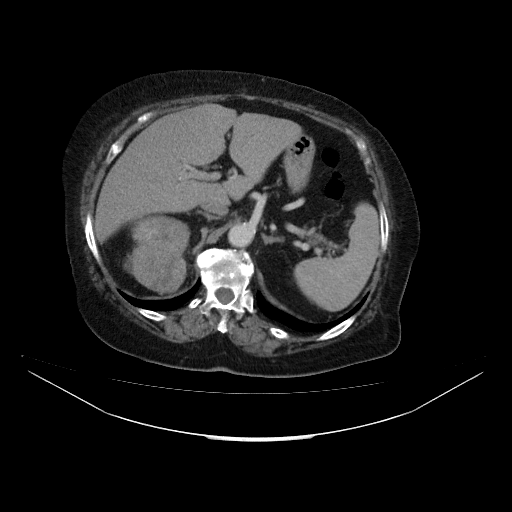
Picture 1: Axial slice of a contrast-enhanced CT, soft-tissue window (W 400, L 50).
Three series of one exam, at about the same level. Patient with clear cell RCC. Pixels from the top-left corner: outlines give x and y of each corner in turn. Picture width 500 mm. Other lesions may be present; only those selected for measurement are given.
FINDINGS:
1. The outlined region in the right kidney is seen (79 × 74 mm, about 40 HU); <outline>151 216 164 216 176 219 188 227 190 237 182 255 186 264 186 273 175 291 156 291 124 270 123 261 135 245 131 228 138 220</outline>.
2. The picture shows the outer part of the venous tumor thrombus, 17 × 10 mm; <outline>212 202 220 210 217 213 205 210 204 204</outline>.
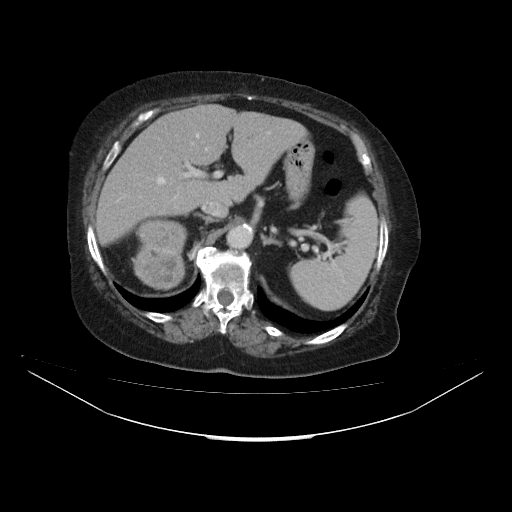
Picture 2: Axial slice of a contrast-enhanced CT (venous phase), soft-tissue window (W 400, L 40).
FINDINGS:
1. The outlined region in the right kidney is seen (71 mm in long axis, about 70 HU); <outline>146 221 176 222 186 232 181 252 184 273 180 282 172 288 152 287 142 282 134 271 134 260 141 247 137 230</outline>.
2. Edge of the venous tumor thrombus: 14 × 9 mm; <outline>208 203 215 205 216 209 213 213 208 212 203 208 203 204</outline>.
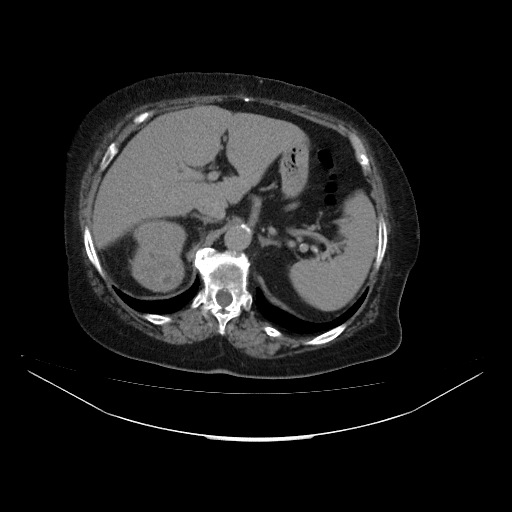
Picture 3: CT, axial slice, soft-tissue window (W 400, L 50).
FINDINGS:
1. Outlined region in the right kidney: 74 mm in long axis, about 45 HU; <outline>145 220 172 221 185 232 185 242 179 251 182 276 174 289 166 292 142 285 133 274 132 263 138 248 134 232 136 226</outline>.
2. The edge of the tumor inside the inferior vena cava is seen (17 × 11 mm); <outline>205 203 208 203 215 207 215 213 212 215 206 214 200 209 200 206</outline>.
Mean attenuation of the outlined region in the right kidney: 40 HU on picture 1, 70 HU on picture 2 (venous phase) and 45 HU on picture 3.